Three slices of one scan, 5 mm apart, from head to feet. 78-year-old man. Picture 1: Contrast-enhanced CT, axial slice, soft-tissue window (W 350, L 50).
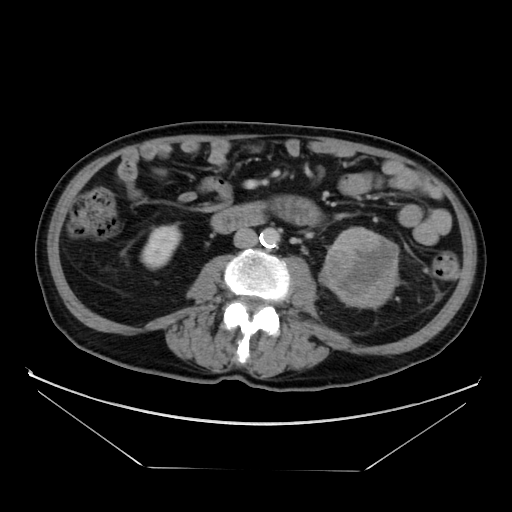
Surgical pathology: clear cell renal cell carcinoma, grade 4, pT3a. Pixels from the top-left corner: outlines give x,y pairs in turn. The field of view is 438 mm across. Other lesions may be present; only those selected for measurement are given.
FINDINGS: The picture shows a left renal mass, 7.3 cm in long axis; outline (350,228,365,228,397,246,395,285,390,296,381,304,367,307,349,304,319,279,330,248,343,231).
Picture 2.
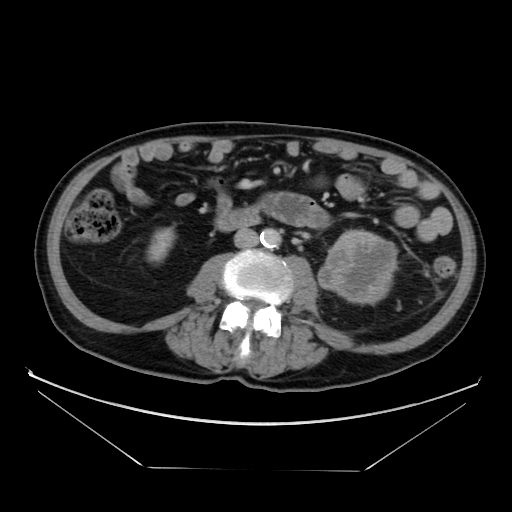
FINDINGS: The picture shows a left renal mass, 7.3 × 6.6 cm; outline (359,230,391,242,396,248,397,260,390,288,377,301,361,303,349,300,323,287,318,281,319,271,330,250,347,231).
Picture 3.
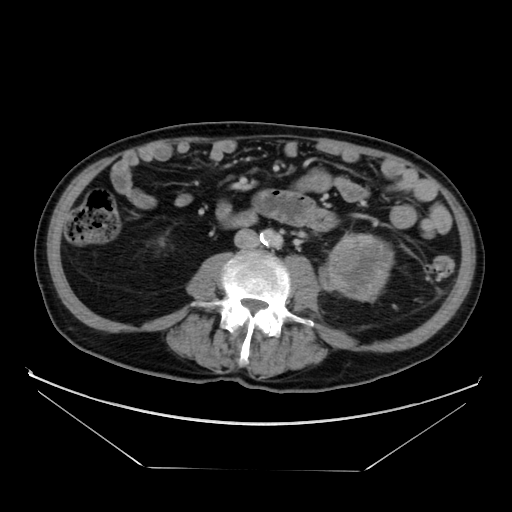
FINDINGS: Left renal mass: 6.8 × 5.9 cm; outline (351,234,361,234,382,241,392,252,384,284,372,300,356,299,337,289,327,290,319,280,319,270,327,262,333,247).